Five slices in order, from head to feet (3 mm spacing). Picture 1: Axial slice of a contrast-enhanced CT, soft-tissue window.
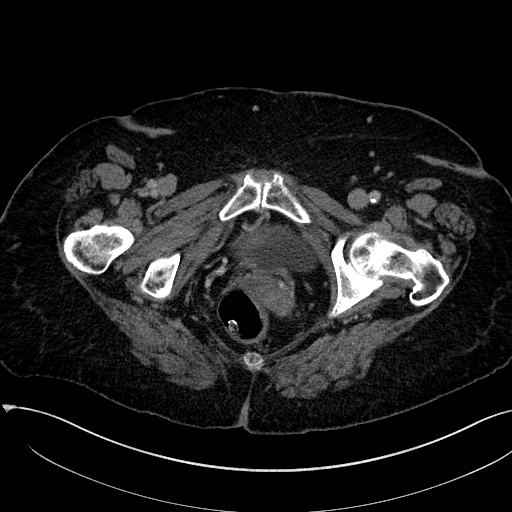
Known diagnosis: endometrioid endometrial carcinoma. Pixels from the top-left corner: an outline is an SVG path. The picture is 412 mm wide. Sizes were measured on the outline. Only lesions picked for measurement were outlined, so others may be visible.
FINDINGS: Uterus: 48 mm in long axis; outline M260 272L279 279L293 296L292 309L285 315L274 313L247 291L242 284L243 276Z.
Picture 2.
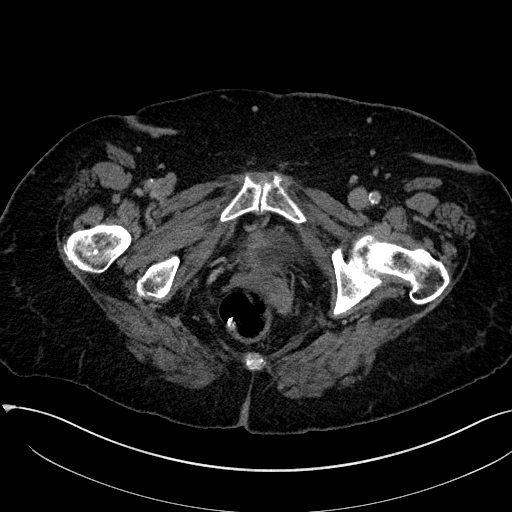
FINDINGS: The uterus is seen (47 × 19 mm); outline M261 270L285 282L293 295L290 311L281 313L267 298L248 285L245 280L247 271Z.
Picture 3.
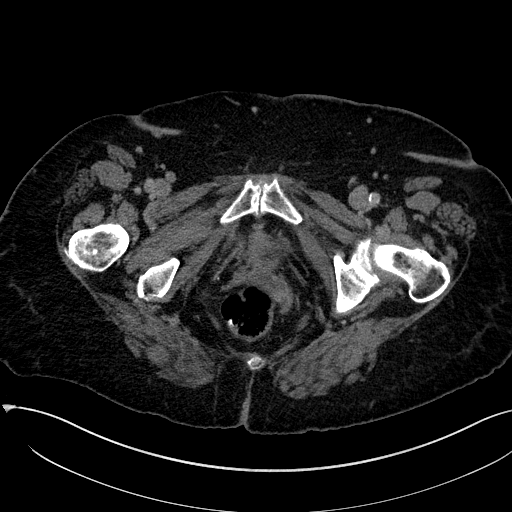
FINDINGS: The picture shows the uterus, 47 × 17 mm; outline M258 265L268 269L291 287L292 302L290 309L286 311L282 310L270 292L249 281L248 273L251 266Z.
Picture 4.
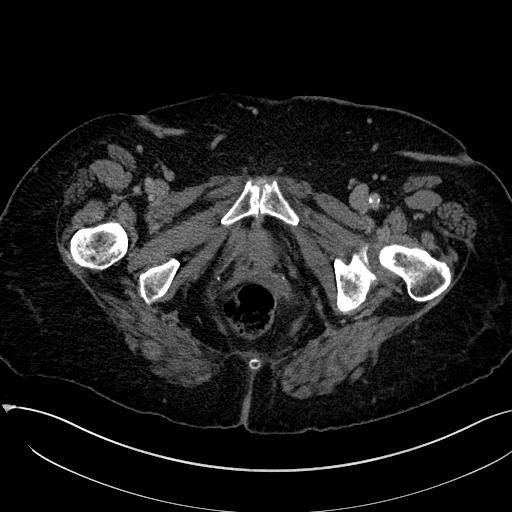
FINDINGS: The outer part of the uterus is seen (35 × 16 mm); outline M255 269H264L283 275L290 286L289 295L285 297L278 296L253 276V271Z.
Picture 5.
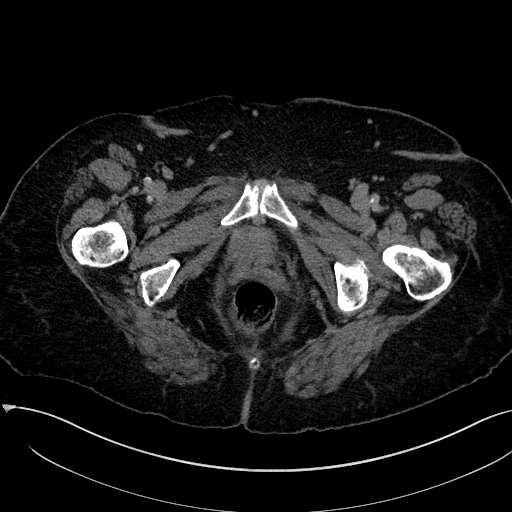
FINDINGS: The picture shows the outer part of the uterus, 25 × 12 mm; outline M261 268H267L284 277L285 281L284 289L281 291H277L261 280L259 275Z.